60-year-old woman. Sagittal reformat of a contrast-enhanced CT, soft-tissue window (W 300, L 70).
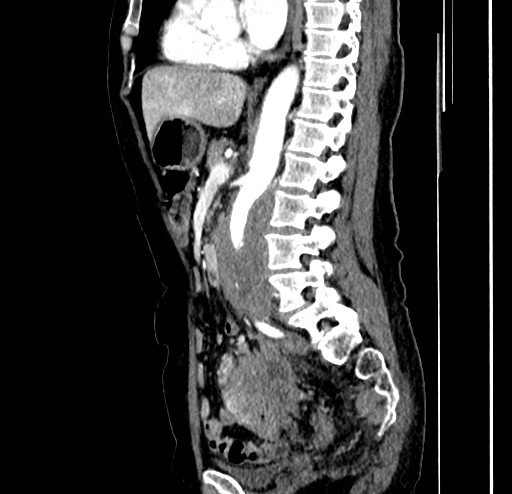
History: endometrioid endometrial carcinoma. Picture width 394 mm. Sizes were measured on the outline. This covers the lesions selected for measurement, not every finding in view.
Lesions selected for measurement: Mass in the retroperitoneum: 9.9 × 4.2 cm, about 90 HU. The picture shows a mass in the pelvis, 7.3 × 4.7 cm, averaging 55 HU.